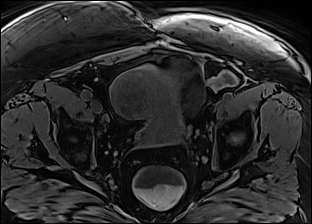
Picture 1: Axial slice of a post-contrast fat-suppressed T1-weighted MRI.
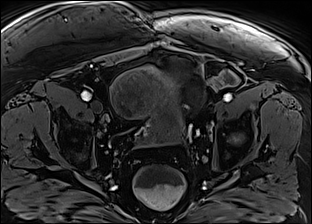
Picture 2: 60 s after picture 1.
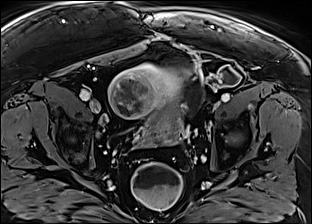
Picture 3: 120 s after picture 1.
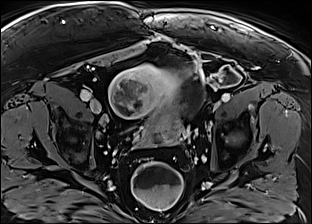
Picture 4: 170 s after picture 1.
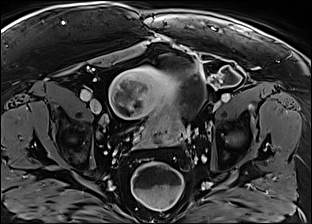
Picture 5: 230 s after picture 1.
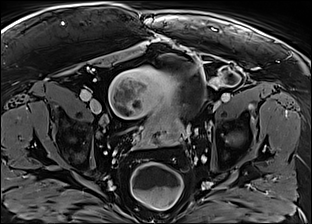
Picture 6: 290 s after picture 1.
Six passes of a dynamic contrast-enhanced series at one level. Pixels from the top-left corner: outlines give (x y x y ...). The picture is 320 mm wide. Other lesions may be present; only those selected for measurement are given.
FINDINGS:
1. A pelvic lymph node is seen (14 × 11 mm); outline (105 113 107 114 109 122 103 126 99 125 98 121 101 115).
2. The picture shows the uterus (wall and tumor together), 94 mm in long axis; outline (147 65 182 73 184 86 178 118 183 127 181 141 172 145 133 149 150 114 126 118 115 114 108 98 112 81 122 72).
IMPRESSION: Tissue diagnosis of the tumor in the uterus: endometrial carcinoma, endometrioid type.